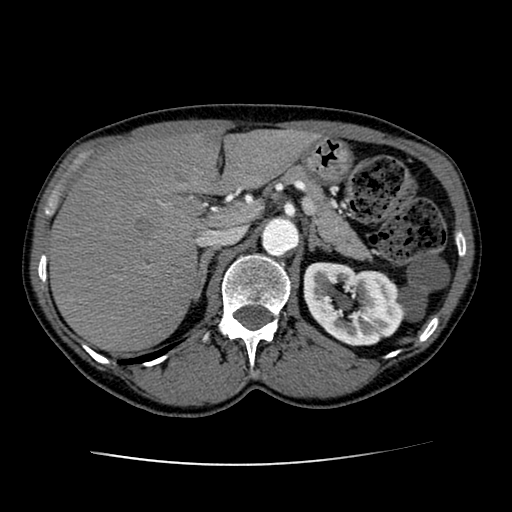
Picture 1: Axial slice of a contrast-enhanced CT, soft-tissue window (W 400, L 90).
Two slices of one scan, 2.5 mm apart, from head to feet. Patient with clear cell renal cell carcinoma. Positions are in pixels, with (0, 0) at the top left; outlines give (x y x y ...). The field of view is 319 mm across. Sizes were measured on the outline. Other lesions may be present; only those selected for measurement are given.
- Mass in the left kidney: 44 mm in long axis; outline (424 255 439 257 449 270 447 284 428 293 425 311 421 319 415 321 406 319 400 310 397 297 407 283 409 265)
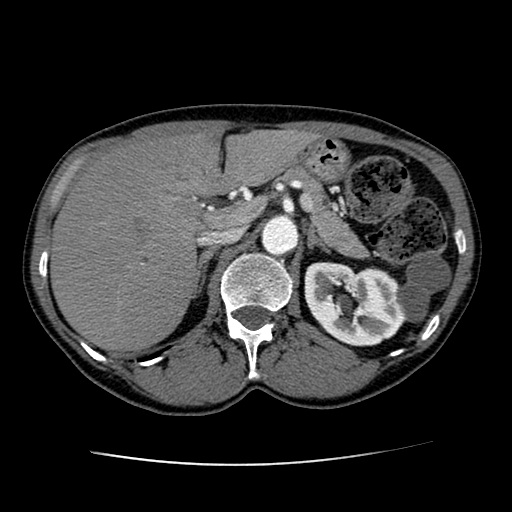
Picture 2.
- Mass in the left kidney: 44 × 28 mm; outline (424 255 435 255 448 265 449 282 445 288 430 295 424 318 417 322 410 321 398 306 398 288 407 282 406 269 413 259)